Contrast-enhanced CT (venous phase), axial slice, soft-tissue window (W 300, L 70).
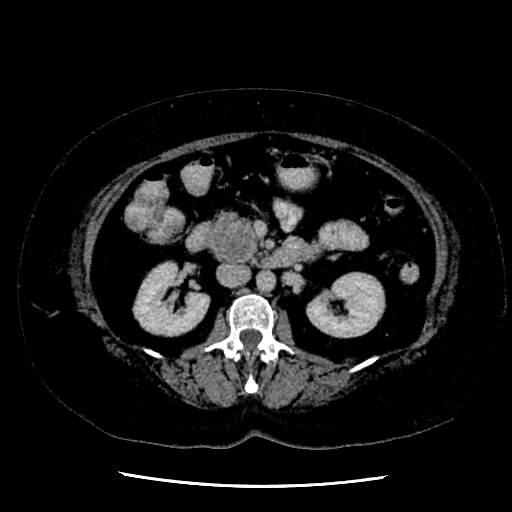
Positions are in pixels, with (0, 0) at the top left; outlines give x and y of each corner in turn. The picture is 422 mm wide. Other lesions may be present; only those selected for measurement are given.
[{"finding": "pancreatic head mass", "details": "38 × 31 mm, averaging 60 HU", "outline": "<outline>221 223 236 223 243 225 251 229 254 235 252 251 248 256 241 259 230 259 216 254 212 249 209 240 211 229</outline>"}]
The pancreatic head mass proved to be ductal adenocarcinoma of the pancreas.